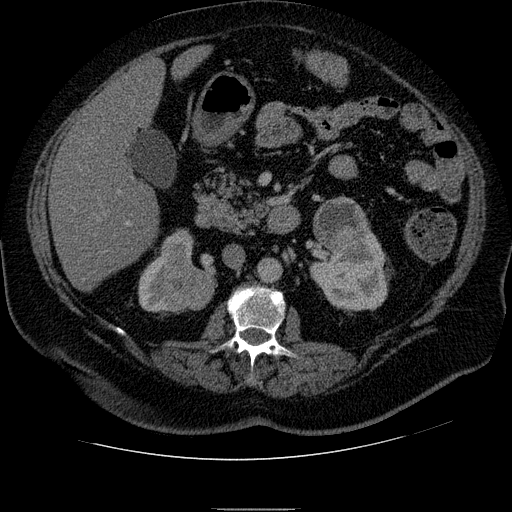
Picture 1: Axial slice of a contrast-enhanced CT, soft-tissue window.
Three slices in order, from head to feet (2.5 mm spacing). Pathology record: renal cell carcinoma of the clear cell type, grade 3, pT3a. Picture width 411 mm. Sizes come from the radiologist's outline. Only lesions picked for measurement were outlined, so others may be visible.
FINDINGS: Tumor in the right kidney: 45 mm in long axis.
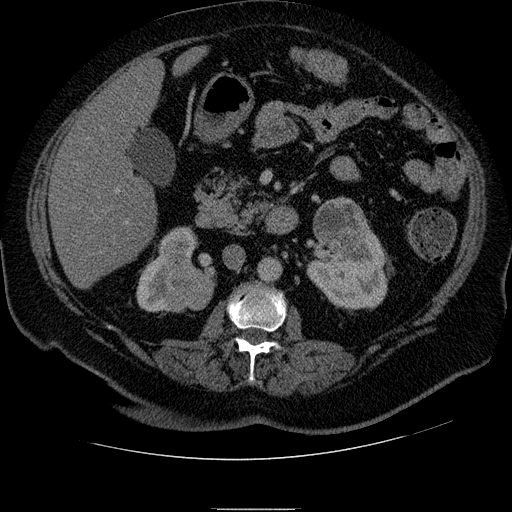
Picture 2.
FINDINGS: Tumor in the right kidney: 44 mm in long axis.
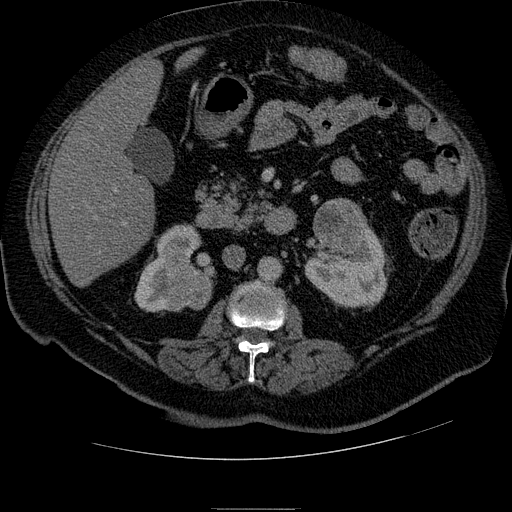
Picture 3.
FINDINGS: A tumor in the right kidney is seen (44 mm in long axis).